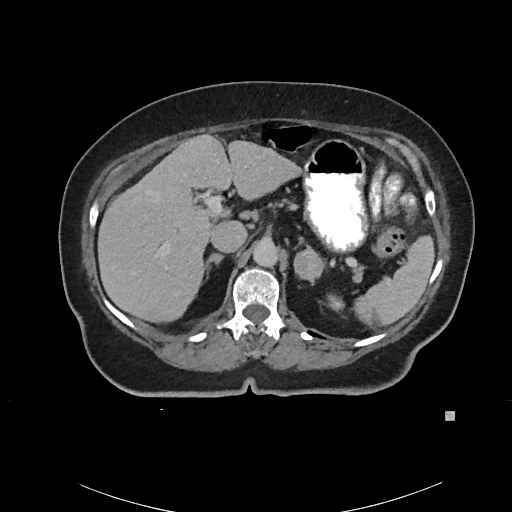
Picture 1: Axial slice of a contrast-enhanced CT (venous phase), soft-tissue window (W 400, L 50), mean of 3 thin slices.
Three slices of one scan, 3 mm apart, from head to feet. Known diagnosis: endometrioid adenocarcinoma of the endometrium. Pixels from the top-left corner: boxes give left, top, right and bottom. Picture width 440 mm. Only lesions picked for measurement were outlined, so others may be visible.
FINDINGS: A left adrenal mass is seen (29 mm in long axis, averaging 85 HU); <box>293 249 323 279</box>.
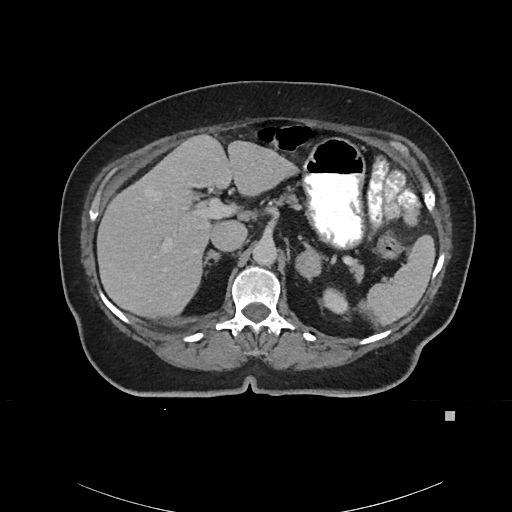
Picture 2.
FINDINGS: The picture shows a left adrenal mass, 25 × 24 mm, averaging 75 HU; <box>295 250 321 277</box>.
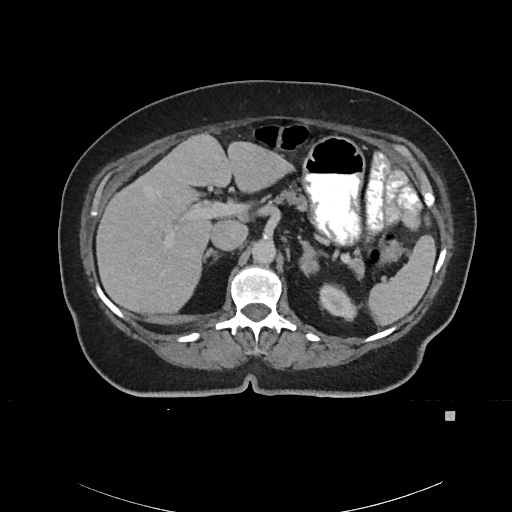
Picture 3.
FINDINGS: The picture shows a left adrenal mass, 19 × 17 mm, about 60 HU; <box>299 254 318 273</box>.